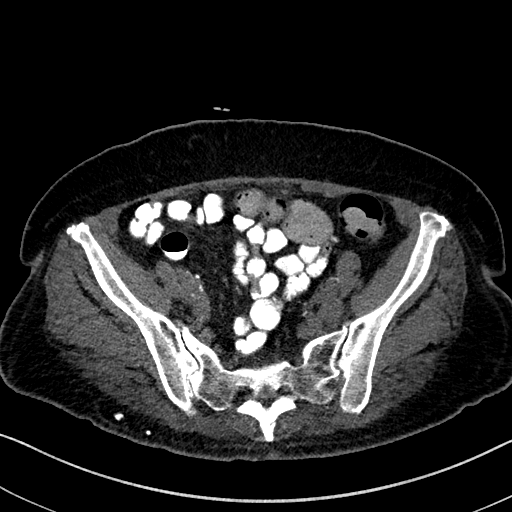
Picture 1: CT, axial slice, soft-tissue window (W 450, L 110).
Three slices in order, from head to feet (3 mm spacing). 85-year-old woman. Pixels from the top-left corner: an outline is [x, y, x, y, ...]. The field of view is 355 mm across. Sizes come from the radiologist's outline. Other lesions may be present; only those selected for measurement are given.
- Left iliac lymph node: 2.0 × 1.6 cm; outline [333, 297, 336, 297, 341, 300, 343, 304, 343, 311, 337, 322, 333, 324, 326, 324, 320, 320, 318, 315, 318, 309, 325, 301]
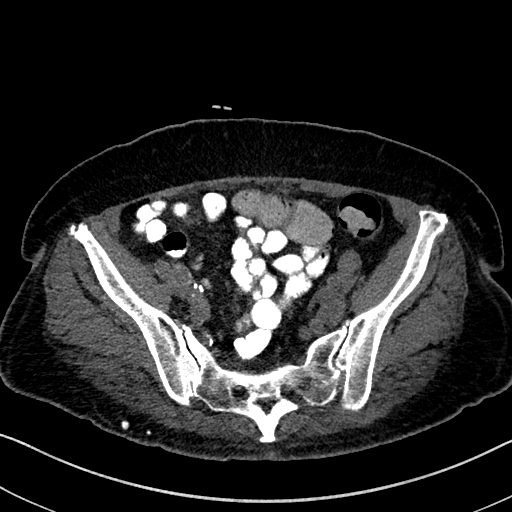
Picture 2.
- Left iliac lymph node: 2.1 × 1.8 cm; outline [340, 299, 344, 301, 345, 305, 345, 311, 340, 323, 333, 326, 325, 324, 317, 316, 319, 308, 323, 302, 328, 300]
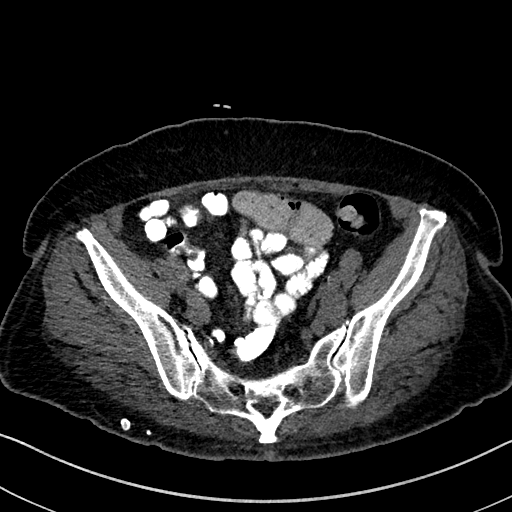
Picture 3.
- Left iliac lymph node: 2.6 × 1.9 cm; outline [337, 293, 343, 293, 347, 296, 348, 303, 346, 316, 338, 327, 334, 328, 329, 327, 319, 320, 317, 313, 322, 305, 330, 297]